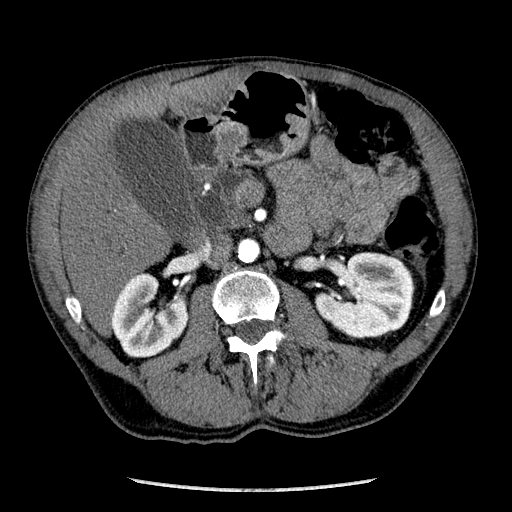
Picture 1: Axial slice of a contrast-enhanced CT (arterial phase), soft-tissue window (W 300, L 70).
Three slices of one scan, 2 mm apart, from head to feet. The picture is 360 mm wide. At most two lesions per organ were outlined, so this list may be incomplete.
The edge of the mass in the head of the pancreas is seen (1.4 × 1.3 cm).
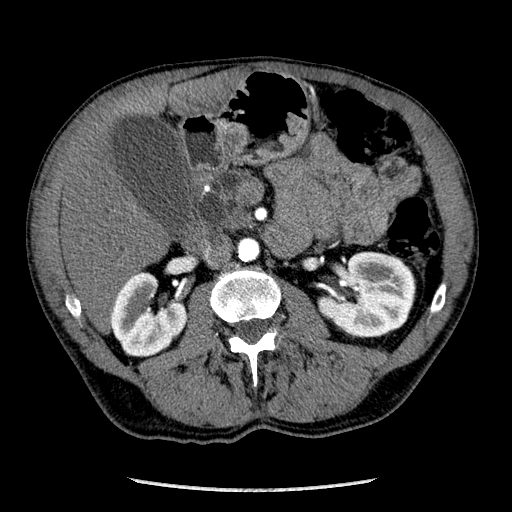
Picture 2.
The picture shows the edge of the mass in the head of the pancreas, 2.1 × 1.6 cm.
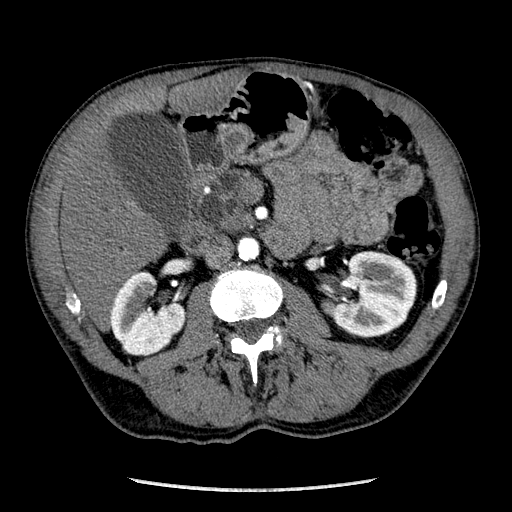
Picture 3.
Mass in the head of the pancreas: 2.5 × 1.7 cm, mean 50 HU.
The mass in the head of the pancreas proved to be ductal adenocarcinoma of the pancreas.